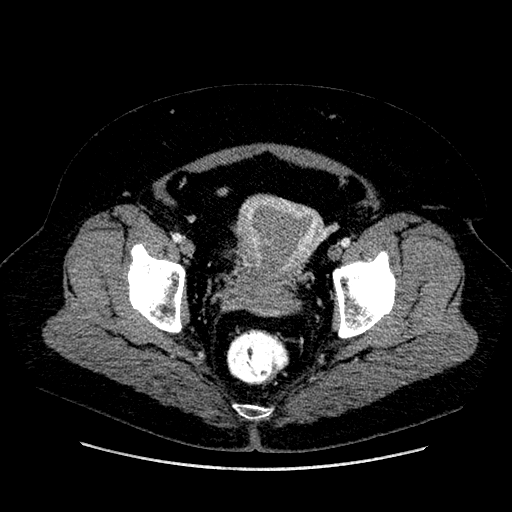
Picture 1: Axial slice of a contrast-enhanced CT, soft-tissue window.
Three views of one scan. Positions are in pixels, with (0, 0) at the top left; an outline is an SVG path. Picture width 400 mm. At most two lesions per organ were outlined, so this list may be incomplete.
[{"finding": "region outlined for the mass in the uterus", "outline": "M259 202H269L290 213L311 215L315 219L312 229L280 277L289 295L299 303V308L293 312L263 314L249 308L231 307L227 302L233 286L255 257L250 210Z"}]
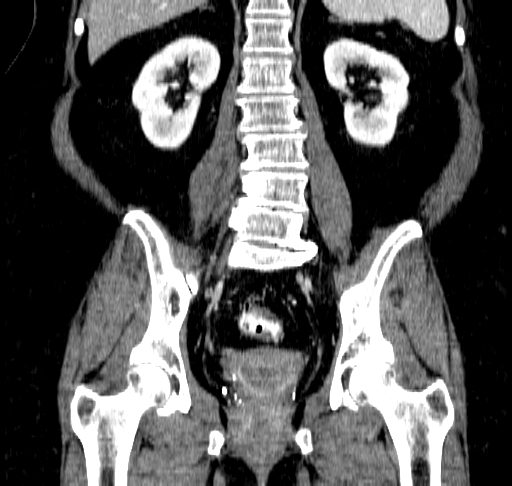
Picture 2: Coronal reformat of a contrast-enhanced CT, soft-tissue window (W 300, L 70).
[{"finding": "region outlined for the mass in the uterus", "outline": "M246 349H279L299 353L298 363L291 365L294 379L283 389H247L233 369L235 359L228 353Z"}]
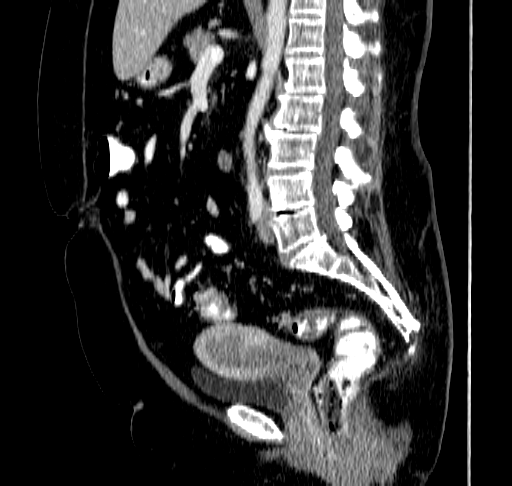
Picture 3: Contrast-enhanced CT, sagittal reformat, soft-tissue window.
[{"finding": "region outlined for the mass in the uterus", "outline": "M222 333H252L253 338L259 339L262 345L268 342H288L304 349H313L319 366L307 389H294L288 381L269 373L268 367L260 370H230L209 360L200 350L202 340L209 336H218Z"}]
The mass in the uterus proved to be endometrioid adenocarcinoma of the endometrium.